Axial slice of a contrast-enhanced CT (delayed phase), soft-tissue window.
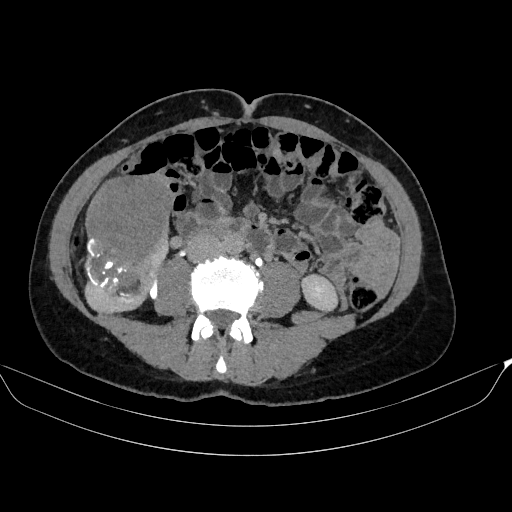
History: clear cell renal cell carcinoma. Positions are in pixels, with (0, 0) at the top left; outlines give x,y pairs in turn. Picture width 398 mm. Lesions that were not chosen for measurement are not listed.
| Finding | Details | Position |
|---|---|---|
| Right renal lesion | 4.8 cm in long axis | outline (93,239,104,244,131,265,136,275,135,281,128,285,120,286,113,291,93,284,86,270,87,241) |
| Mass in the right kidney | 6.9 × 6.8 cm | outline (120,177,136,177,163,188,169,202,168,226,163,243,152,256,136,263,130,263,110,246,91,236,86,227,87,210,96,192,105,182) |